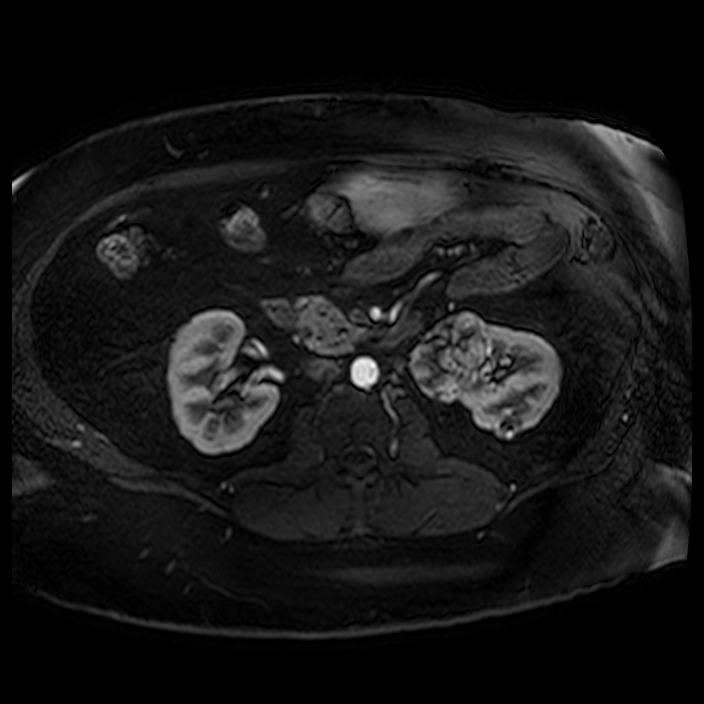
Picture 1: Post-contrast fat-suppressed T1-weighted MRI, axial slice.
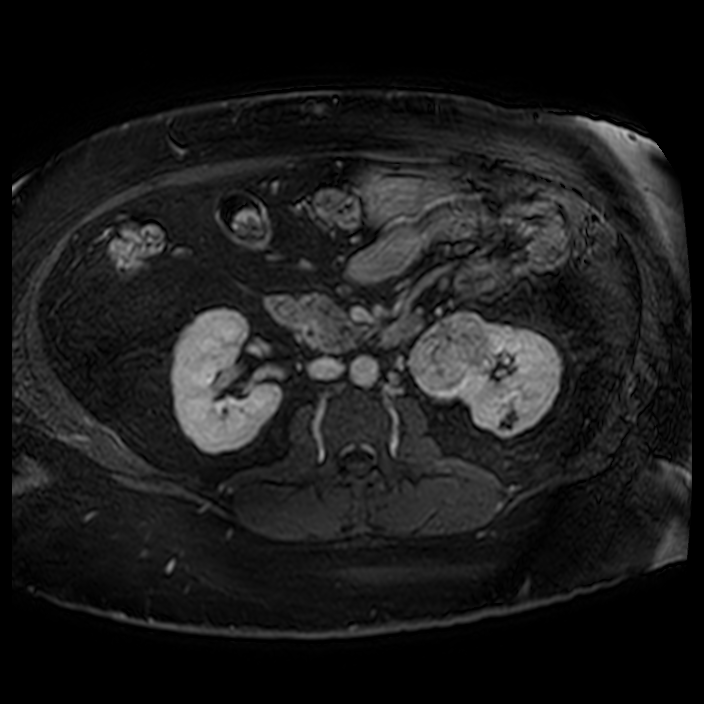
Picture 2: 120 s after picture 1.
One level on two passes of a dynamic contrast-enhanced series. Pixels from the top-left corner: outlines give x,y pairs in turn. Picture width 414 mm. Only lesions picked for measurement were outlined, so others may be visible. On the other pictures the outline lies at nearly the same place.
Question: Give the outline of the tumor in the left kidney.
Answer: Outline (451,314,475,314,484,321,490,341,490,354,481,374,473,385,458,394,436,396,427,393,418,385,410,366,415,344,431,326), 55 × 42 mm.
Compared with picture 1, the tumor in the left kidney has a signal of 1.3× on picture 2.
Tissue diagnosis of the tumor in the left kidney: clear cell RCC.